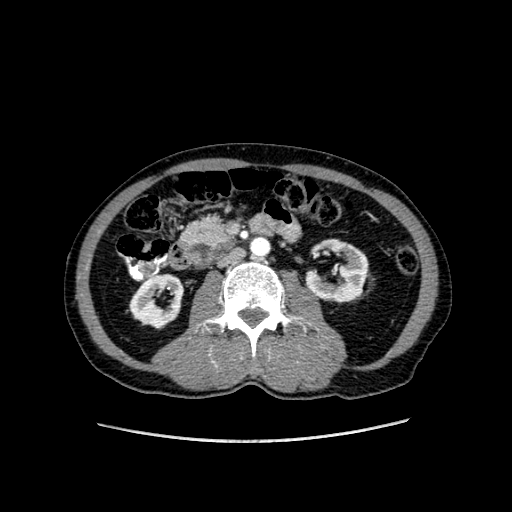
Picture 1: Arterial-phase CT, axial slice, soft-tissue window.
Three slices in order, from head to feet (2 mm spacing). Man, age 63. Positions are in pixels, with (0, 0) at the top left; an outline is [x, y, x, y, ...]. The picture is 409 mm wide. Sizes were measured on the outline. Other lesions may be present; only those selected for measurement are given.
Selected for measurement: The edge of the pancreatic mass is seen (17 × 10 mm); outline [228, 240, 234, 242, 233, 247, 228, 254, 220, 255, 216, 252, 217, 246, 222, 242].
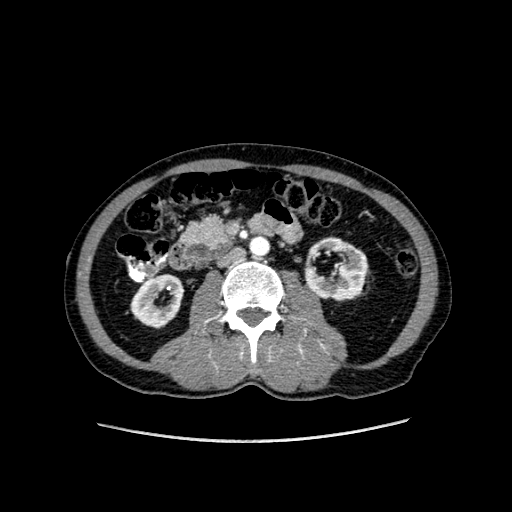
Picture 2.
Edge of the pancreatic mass: 20 × 10 mm; outline [230, 242, 233, 243, 233, 246, 221, 257, 213, 257, 211, 256, 211, 251, 215, 246].
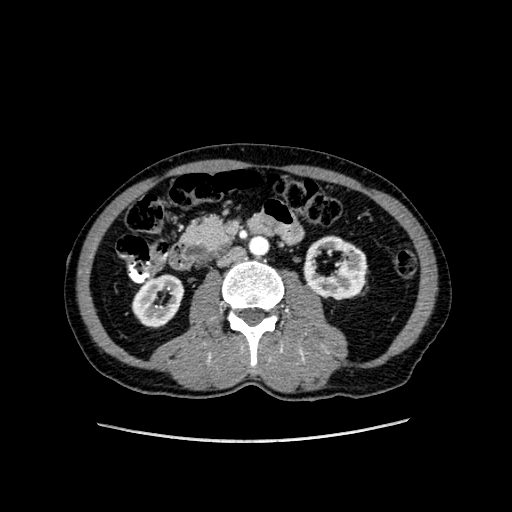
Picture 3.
The edge of the pancreatic mass is seen (18 × 9 mm); outline [226, 241, 229, 241, 231, 243, 228, 249, 221, 256, 216, 256, 211, 253, 213, 248, 219, 244].